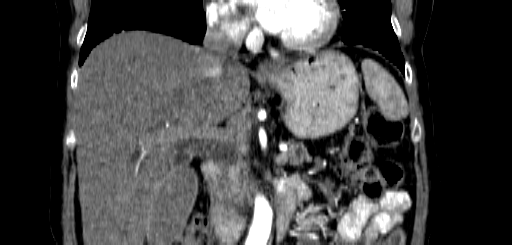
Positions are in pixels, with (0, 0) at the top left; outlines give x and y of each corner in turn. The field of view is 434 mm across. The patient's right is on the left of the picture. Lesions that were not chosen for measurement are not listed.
- Pancreatic mass: 4.1 × 3.3 cm; <outline>239 159 247 162 250 170 248 178 251 196 250 203 247 206 234 206 212 196 215 183 229 176 227 168</outline>
Coronal reformat of a contrast-enhanced CT (arterial phase), soft-tissue window (W 300, L 70).